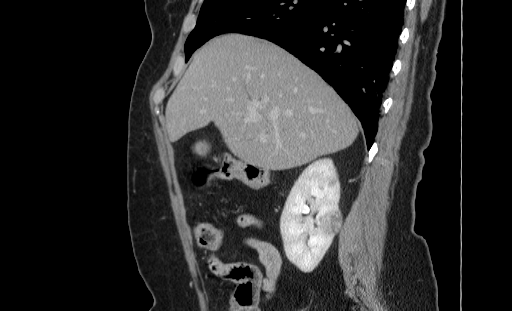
Sagittal reformat of a delayed-phase CT, soft-tissue window.
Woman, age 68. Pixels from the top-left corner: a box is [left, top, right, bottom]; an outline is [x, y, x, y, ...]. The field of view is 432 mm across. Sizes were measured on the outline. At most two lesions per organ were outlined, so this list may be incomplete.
| Finding | Details | Position |
|---|---|---|
| Lesion in the right kidney | 2.5 × 2.1 cm | outline [336, 209, 338, 210, 341, 216, 340, 229, 336, 233, 328, 236, 320, 232, 318, 216, 327, 210] |
| Edge of the tumor in the right kidney | 0.9 cm in long axis | box [326, 179, 336, 187] |